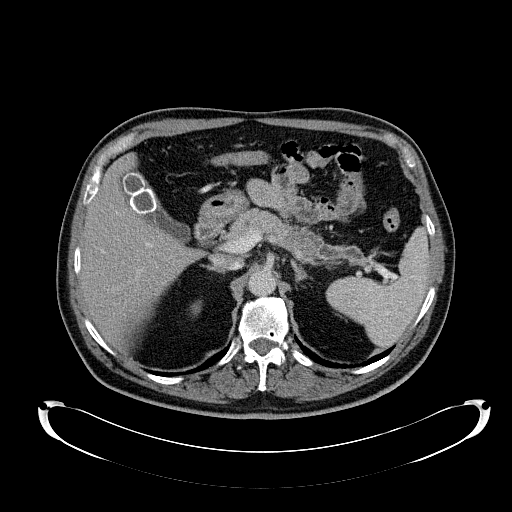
Picture 1: Axial slice of a CT, soft-tissue window (W 350, L 50).
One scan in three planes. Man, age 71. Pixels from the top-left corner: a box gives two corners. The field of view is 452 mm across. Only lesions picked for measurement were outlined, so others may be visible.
A pancreatic body mass is seen (44 × 27 mm); box x1=273 y1=222 x2=320 y2=260.
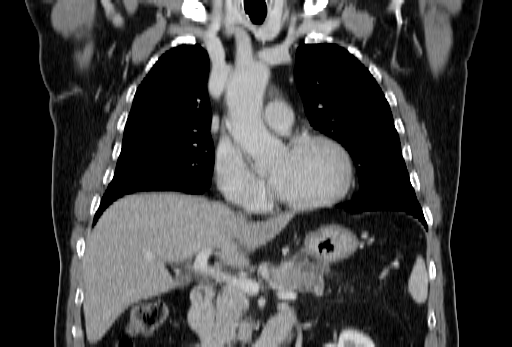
Picture 2: Coronal reformat of a CT, soft-tissue window (W 350, L 50).
A pancreatic body mass is seen (52 mm in long axis); box x1=274 y1=255 x2=328 y2=288.
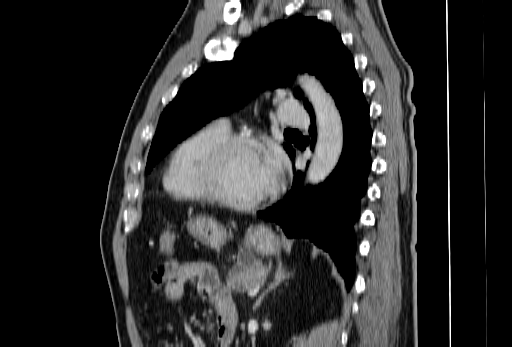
Picture 3: Sagittal reformat of a CT, soft-tissue window (W 350, L 50).
Pancreatic body mass: 35 × 30 mm; box x1=227 y1=255 x2=265 y2=288.
Over the whole scan the pancreatic body mass measures 44 × 27 mm across and 30 mm from top to bottom, about 21 mL.
Tissue diagnosis of the pancreatic body mass: ductal adenocarcinoma of the pancreas.